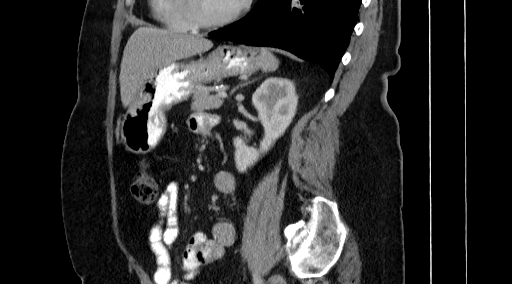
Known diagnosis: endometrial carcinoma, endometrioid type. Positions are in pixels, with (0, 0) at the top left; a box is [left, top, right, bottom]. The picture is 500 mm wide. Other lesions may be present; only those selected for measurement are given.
FINDINGS: Part of the left iliac lymph node at the edge of the picture: box [268, 275, 286, 283].
Sagittal reformat of a venous-phase CT, soft-tissue window (W 350, L 50).